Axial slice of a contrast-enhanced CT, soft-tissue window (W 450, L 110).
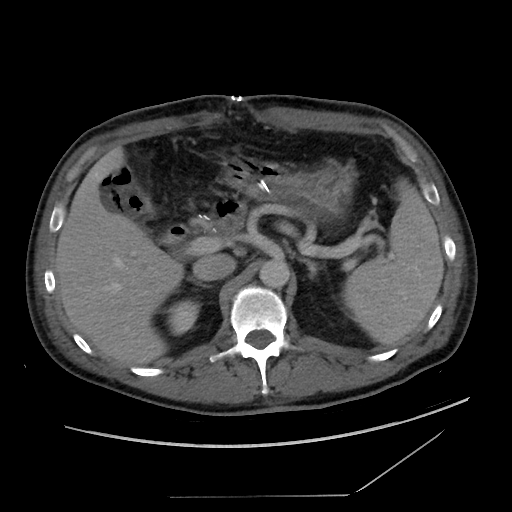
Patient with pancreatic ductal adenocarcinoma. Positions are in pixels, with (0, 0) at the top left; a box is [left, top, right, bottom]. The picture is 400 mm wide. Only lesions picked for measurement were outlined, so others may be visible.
- Perihepatic lymph node: 1.5 cm in short axis, about 50 HU; box [170, 244, 195, 262]